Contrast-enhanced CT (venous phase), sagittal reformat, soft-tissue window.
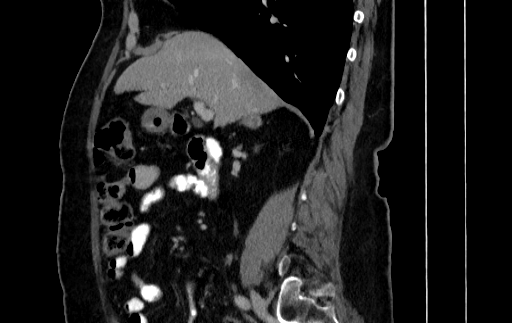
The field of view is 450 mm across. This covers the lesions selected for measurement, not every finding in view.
Measured lesion:
- Right adrenal lesion: 1.9 × 1.4 cm